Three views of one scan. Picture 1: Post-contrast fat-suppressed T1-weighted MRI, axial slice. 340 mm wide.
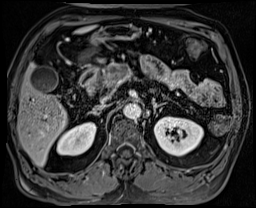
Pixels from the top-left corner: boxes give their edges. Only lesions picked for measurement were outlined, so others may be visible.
FINDINGS: The picture shows a mass in the head of the pancreas, 2.7 cm in long axis; box (left=108, top=65, right=127, bottom=80).
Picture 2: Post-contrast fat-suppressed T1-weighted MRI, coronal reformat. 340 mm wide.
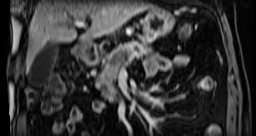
FINDINGS: The picture shows a mass in the head of the pancreas, 3.2 × 1.8 cm; box (left=108, top=51, right=128, bottom=65).
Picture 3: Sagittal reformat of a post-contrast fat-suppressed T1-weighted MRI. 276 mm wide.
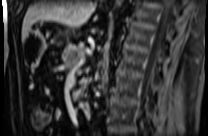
FINDINGS: A mass in the head of the pancreas is seen (2.4 × 1.9 cm); box (left=65, top=51, right=79, bottom=63).
In three dimensions the mass in the head of the pancreas is 2.7 × 2.1 cm across and 2.0 cm from top to bottom, with a volume near 5.4 mL.
IMPRESSION: Pathology of the mass in the head of the pancreas: pancreatic ductal adenocarcinoma.